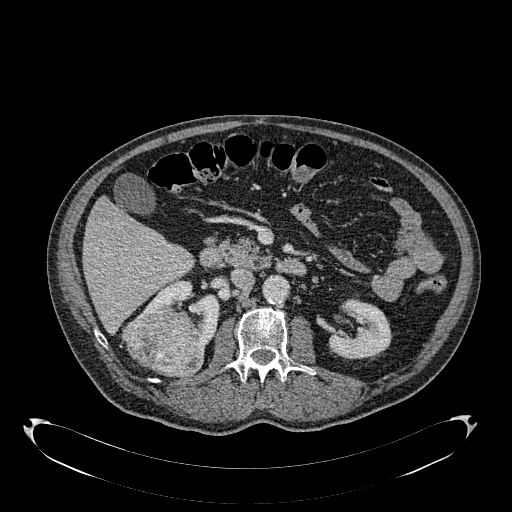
Picture 1: Axial slice of a contrast-enhanced CT (venous phase), soft-tissue window (W 400, L 40).
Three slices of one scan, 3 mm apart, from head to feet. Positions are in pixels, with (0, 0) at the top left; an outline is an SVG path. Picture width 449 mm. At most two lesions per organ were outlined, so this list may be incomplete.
- Mass in the right kidney: 73 mm in long axis, averaging 85 HU; outline M162 308L184 314L195 325L200 336L201 358L198 366L186 375H172L140 363L124 340L126 325Z
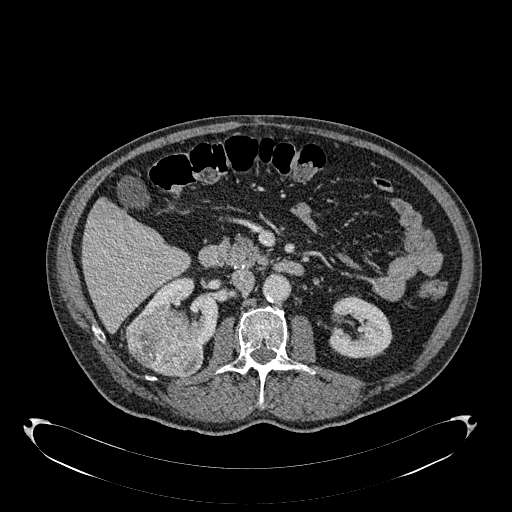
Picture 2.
- Mass in the right kidney: 74 × 56 mm, mean 85 HU; outline M154 309H172L178 311L199 329V346L203 358L201 364L195 371L185 375H169L151 369L130 353L125 342V330L130 321L140 314Z
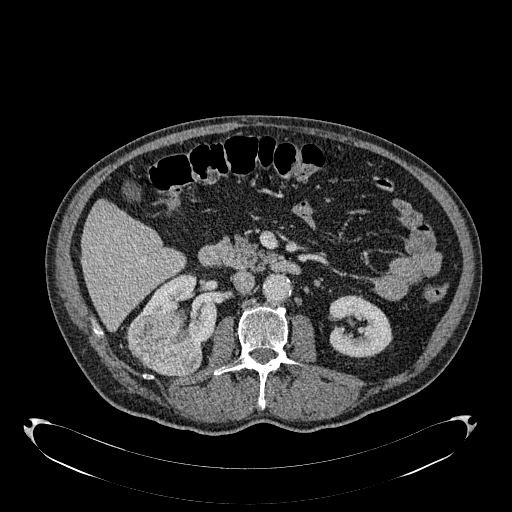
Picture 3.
- Mass in the right kidney: 70 × 52 mm, about 85 HU; outline M164 309L177 314L198 346L200 359L198 367L182 375H168L151 368L136 357L128 343L127 334L130 325L140 316L155 310Z